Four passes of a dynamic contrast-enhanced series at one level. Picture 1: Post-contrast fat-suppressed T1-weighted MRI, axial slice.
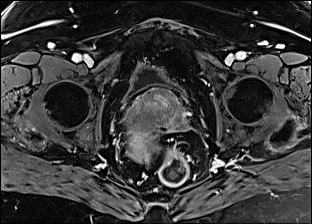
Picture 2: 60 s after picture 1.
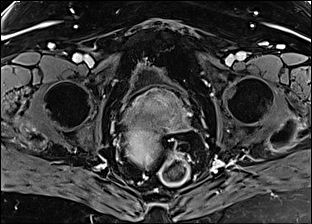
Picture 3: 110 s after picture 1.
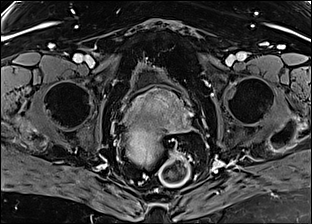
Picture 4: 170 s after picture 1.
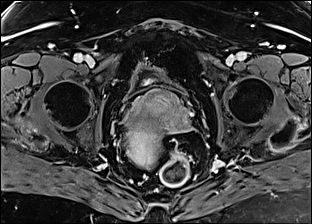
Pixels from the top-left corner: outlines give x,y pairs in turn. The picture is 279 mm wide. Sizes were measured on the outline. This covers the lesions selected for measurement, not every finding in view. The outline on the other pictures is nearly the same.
The picture shows the tumor-bearing uterus, 72 × 32 mm; outline (158,89,175,95,178,103,162,124,157,138,160,151,155,165,141,167,129,158,128,123,138,100,147,92).
Pathology of the tumor in the uterus: endometrioid endometrial carcinoma.